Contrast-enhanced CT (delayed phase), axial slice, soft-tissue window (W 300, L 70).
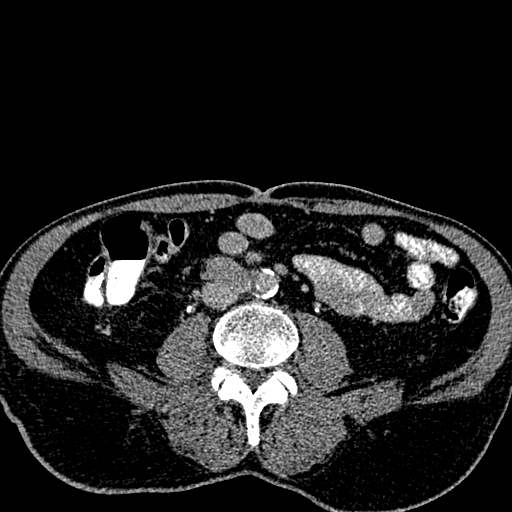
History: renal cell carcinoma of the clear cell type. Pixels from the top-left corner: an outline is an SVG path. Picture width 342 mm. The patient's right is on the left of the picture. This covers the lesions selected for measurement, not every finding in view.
The picture shows a para-aortic lymph node, 3.2 × 1.8 cm; outline M219 256H224L233 260L247 272L249 279L246 289L243 291H237L218 279H210L205 270L207 262L211 258Z.